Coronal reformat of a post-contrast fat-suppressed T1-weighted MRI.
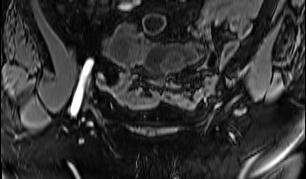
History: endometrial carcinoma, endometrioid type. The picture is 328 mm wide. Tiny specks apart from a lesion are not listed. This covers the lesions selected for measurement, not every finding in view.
- Mass in the right ovary: 5.2 cm in long axis
- Mass in the left ovary: 7.0 × 3.4 cm